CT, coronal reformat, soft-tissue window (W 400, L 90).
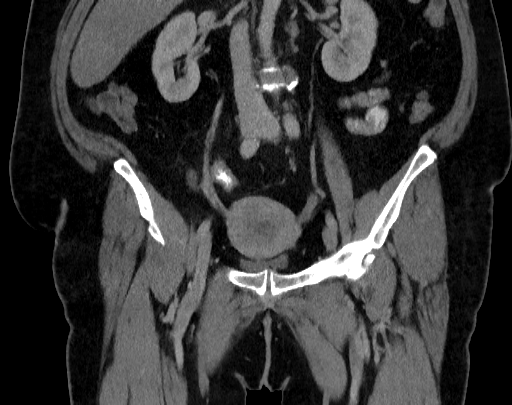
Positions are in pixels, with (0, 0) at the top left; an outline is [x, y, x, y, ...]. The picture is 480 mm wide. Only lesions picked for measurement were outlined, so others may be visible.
The picture shows the uterus with the tumor inside it, 7.5 × 6.2 cm, mean 65 HU; outline [248, 195, 262, 195, 275, 200, 304, 223, 301, 224, 298, 238, 274, 257, 255, 260, 247, 257, 232, 245, 228, 236, 226, 213, 230, 212, 233, 202].
Pathology of the tumor in the uterus: endometrioid adenocarcinoma of the endometrium.